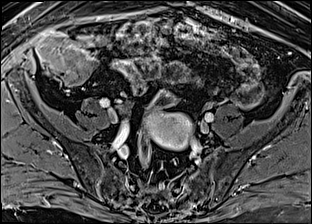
Picture 1: Post-contrast fat-suppressed T1-weighted MRI, axial slice.
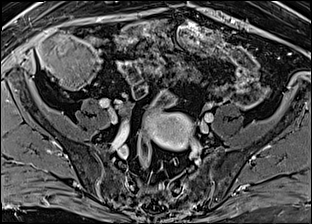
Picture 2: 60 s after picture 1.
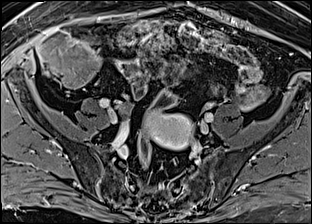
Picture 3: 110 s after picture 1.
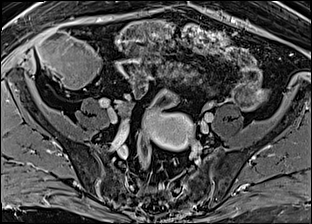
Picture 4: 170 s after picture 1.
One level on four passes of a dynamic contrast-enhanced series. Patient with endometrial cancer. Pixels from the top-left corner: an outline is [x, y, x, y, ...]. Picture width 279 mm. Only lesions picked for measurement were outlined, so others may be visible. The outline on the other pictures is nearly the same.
FINDINGS: Tumor-bearing uterus: 4.5 × 3.1 cm; outline [156, 111, 185, 114, 192, 126, 189, 140, 179, 147, 159, 144, 149, 136, 144, 121, 147, 113].